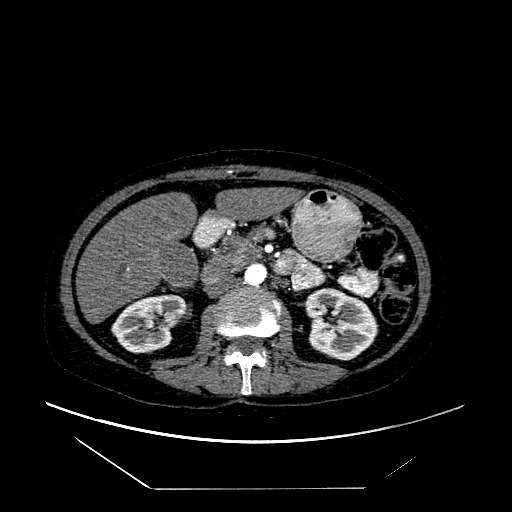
Picture 1: Axial slice of an arterial-phase CT, soft-tissue window (W 300, L 70).
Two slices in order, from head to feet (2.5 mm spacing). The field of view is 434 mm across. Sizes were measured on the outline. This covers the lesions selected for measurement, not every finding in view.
- Mass in the pancreas: 4.2 × 3.1 cm
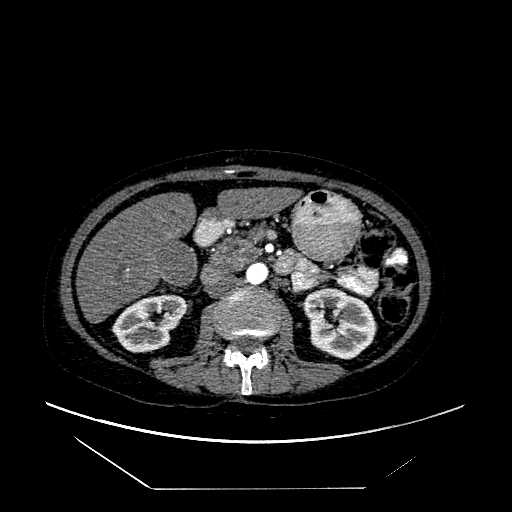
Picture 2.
- Mass in the pancreas: 4.4 cm in long axis